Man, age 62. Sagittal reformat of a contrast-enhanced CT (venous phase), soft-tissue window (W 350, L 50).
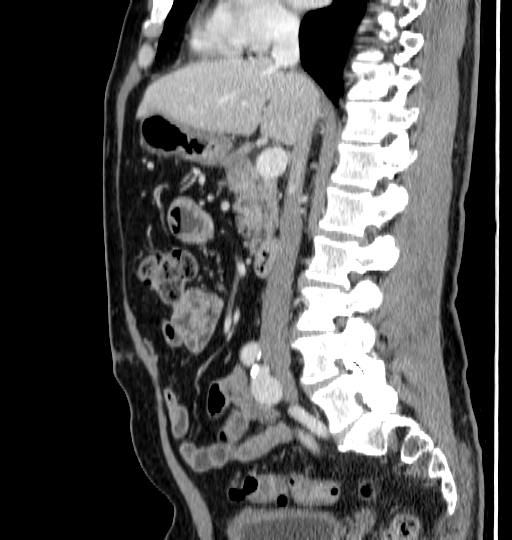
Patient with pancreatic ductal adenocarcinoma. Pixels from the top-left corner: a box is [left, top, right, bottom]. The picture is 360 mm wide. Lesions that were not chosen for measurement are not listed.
FINDINGS: The picture shows the outlined region along the pancreatic duct, box [221, 151, 254, 187].